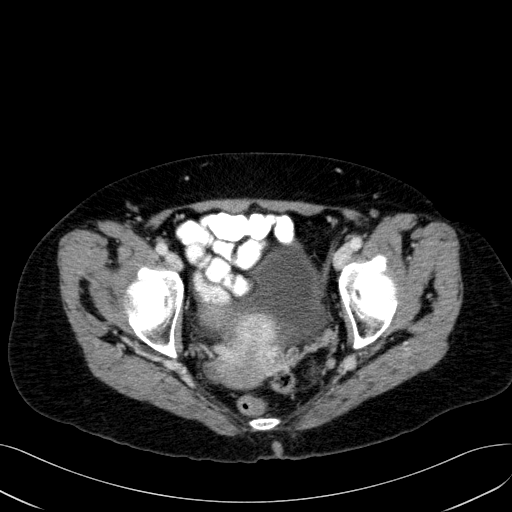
Picture 1: Axial slice of a CT, soft-tissue window (W 350, L 50).
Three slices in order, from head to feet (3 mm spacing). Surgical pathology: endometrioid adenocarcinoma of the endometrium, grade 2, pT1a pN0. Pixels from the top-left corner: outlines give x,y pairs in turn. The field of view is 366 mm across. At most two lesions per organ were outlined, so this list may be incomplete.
The outlined region in the uterus is seen (60 × 30 mm, mean 100 HU); outline (251,313,265,314,273,322,274,334,263,357,261,383,254,387,234,389,217,382,213,370,218,364,232,357,237,323).
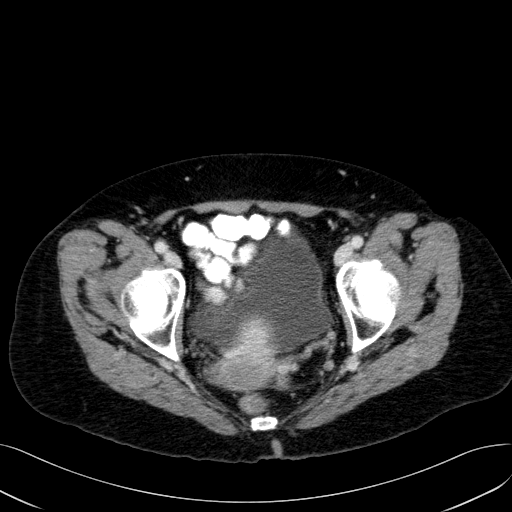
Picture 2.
The outlined region in the uterus is seen (57 × 37 mm, about 90 HU); outline (259,317,266,321,269,332,269,378,265,385,256,389,227,389,216,382,215,368,218,363,240,350,239,332,243,323).
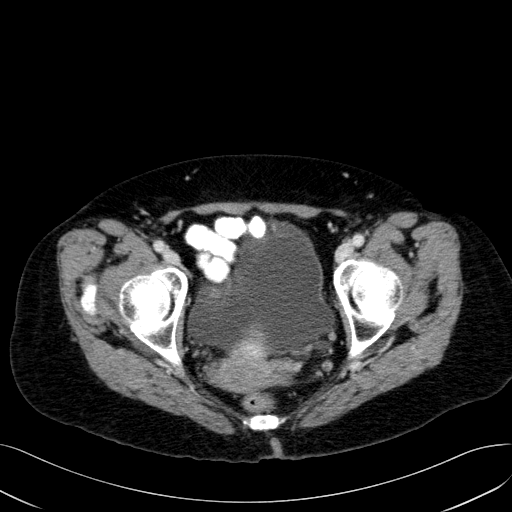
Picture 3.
The outlined region in the uterus is seen (52 mm in long axis, about 75 HU); outline (250,328,258,328,262,335,262,350,268,372,267,383,262,388,246,392,216,387,210,378,213,368,222,359,231,357,235,347,244,341).